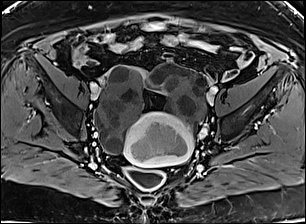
Picture 1: Post-contrast fat-suppressed T1-weighted MRI, axial slice.
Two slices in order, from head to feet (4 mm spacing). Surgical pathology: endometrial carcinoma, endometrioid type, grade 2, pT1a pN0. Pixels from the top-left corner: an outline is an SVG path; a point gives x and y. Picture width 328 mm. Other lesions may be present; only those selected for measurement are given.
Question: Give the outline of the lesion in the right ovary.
Answer: Outline M116 66H124L136 70L140 74L143 106L124 133L121 152L111 154L104 151L94 122V111L110 70Z, 9.6 cm in long axis.
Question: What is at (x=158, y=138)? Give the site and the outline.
Answer: Tumor in the uterus, 6.6 × 4.0 cm; outline M160 120L179 131L189 145L188 153L182 157H157L144 162L134 160L128 151L132 141L151 122Z.
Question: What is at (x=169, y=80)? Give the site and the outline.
Answer: Lesion in the left ovary, 7.7 × 5.7 cm; outline M163 63H174L208 77L209 84L204 96L206 109L201 120L189 121L167 111L164 95L146 85V77L153 67Z.
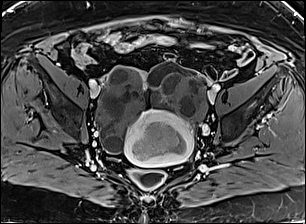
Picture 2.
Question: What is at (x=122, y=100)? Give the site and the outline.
Answer: Lesion in the right ovary, 9.6 cm in long axis; outline M117 66L138 69L143 76L142 105L124 131L121 151L109 153L102 146L96 125L97 101L112 68Z.
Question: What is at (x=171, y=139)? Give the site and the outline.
Answer: Tumor in the uterus, 6.3 cm in long axis; outline M160 119L176 126L185 138L187 150L181 157L164 155L138 162L130 156V146L145 123Z.
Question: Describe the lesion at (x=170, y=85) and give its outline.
Answer: Lesion in the left ovary, 7.8 × 5.5 cm; outline M170 60L204 75L208 83L205 93L207 110L204 118L190 122L169 108L150 106L145 95L148 70Z.